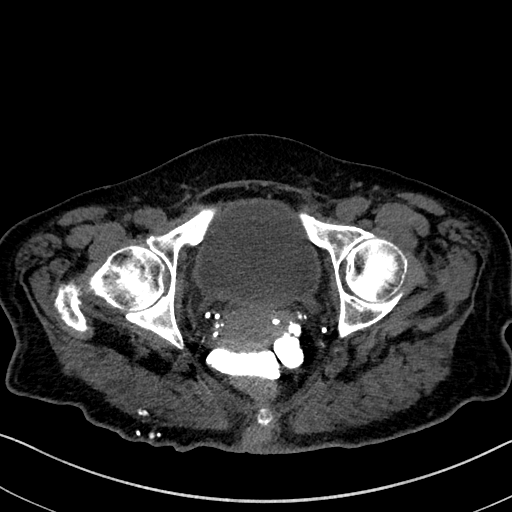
Picture 1: Axial slice of a CT, soft-tissue window (W 450, L 110).
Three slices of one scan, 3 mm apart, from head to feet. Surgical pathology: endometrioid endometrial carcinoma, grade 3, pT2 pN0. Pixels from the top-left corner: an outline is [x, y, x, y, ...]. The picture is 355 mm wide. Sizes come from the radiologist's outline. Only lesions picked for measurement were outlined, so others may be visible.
- Tumor-bearing uterus: 5.6 × 2.9 cm, mean 90 HU; outline [245, 306, 272, 312, 289, 312, 291, 316, 288, 326, 273, 341, 258, 347, 242, 346, 224, 340, 214, 334, 212, 327, 221, 316]
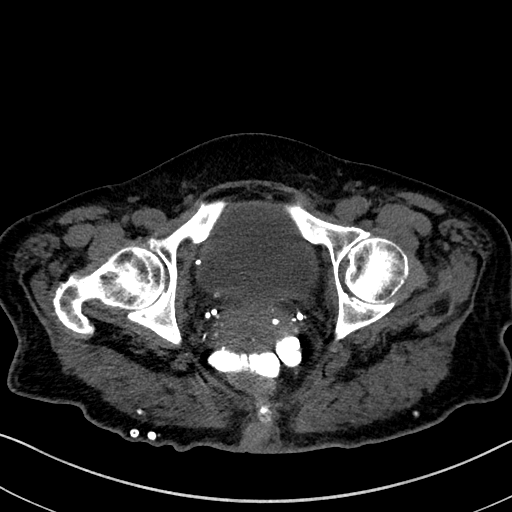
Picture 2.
- Tumor-bearing uterus: 5.7 cm in long axis, mean 55 HU; outline [240, 304, 286, 309, 292, 311, 293, 316, 286, 331, 274, 337, 246, 344, 226, 343, 217, 338, 213, 329, 213, 322, 219, 313]
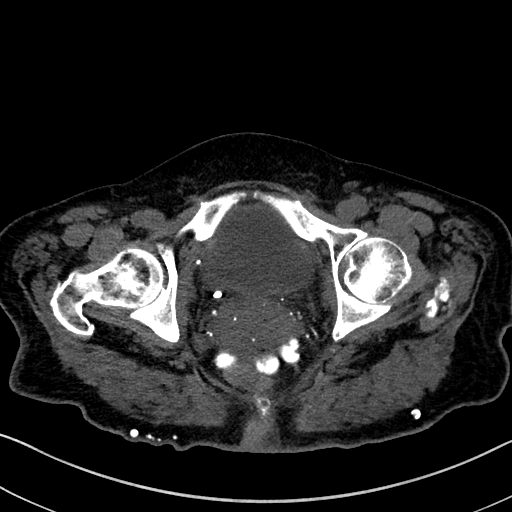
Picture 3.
- Tumor-bearing uterus: 5.7 × 3.0 cm, mean 35 HU; outline [235, 301, 278, 305, 289, 309, 294, 319, 291, 329, 282, 337, 237, 345, 220, 342, 213, 330, 213, 321, 223, 305]